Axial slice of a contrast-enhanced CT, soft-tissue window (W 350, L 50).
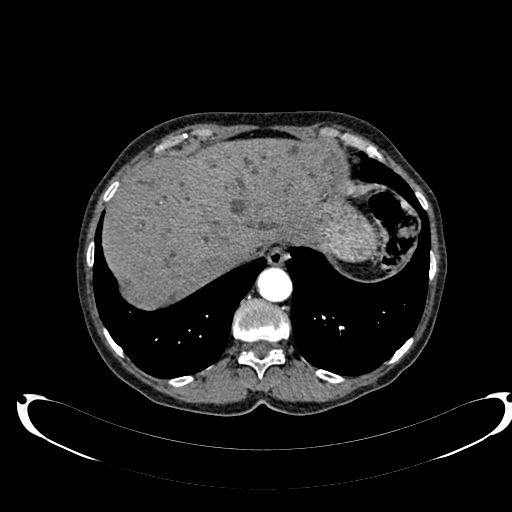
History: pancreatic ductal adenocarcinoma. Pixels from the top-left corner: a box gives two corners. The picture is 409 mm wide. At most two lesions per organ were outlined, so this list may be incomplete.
- Lesion in the liver: 1.6 × 1.5 cm; box x1=228 y1=197 x2=246 y2=215